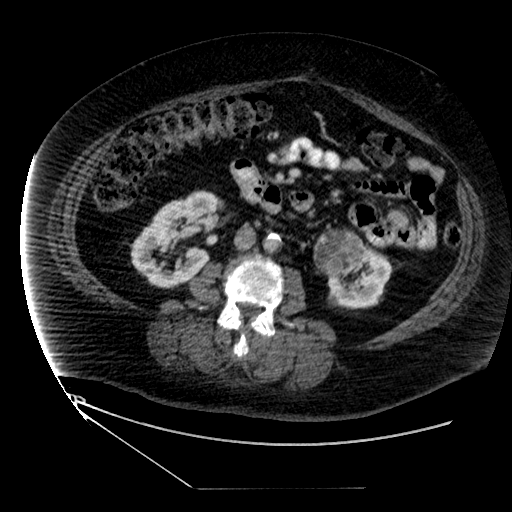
Picture 1: Axial slice of a contrast-enhanced CT, soft-tissue window (W 400, L 90).
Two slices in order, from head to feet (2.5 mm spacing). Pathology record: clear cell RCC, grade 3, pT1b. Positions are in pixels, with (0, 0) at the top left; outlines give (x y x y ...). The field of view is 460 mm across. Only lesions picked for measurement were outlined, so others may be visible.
FINDINGS: A tumor in the left kidney is seen (48 × 40 mm, mean 65 HU); outline (337 229 348 230 355 233 361 240 365 250 364 258 359 265 350 271 341 274 328 274 318 270 313 254 319 235 326 231).
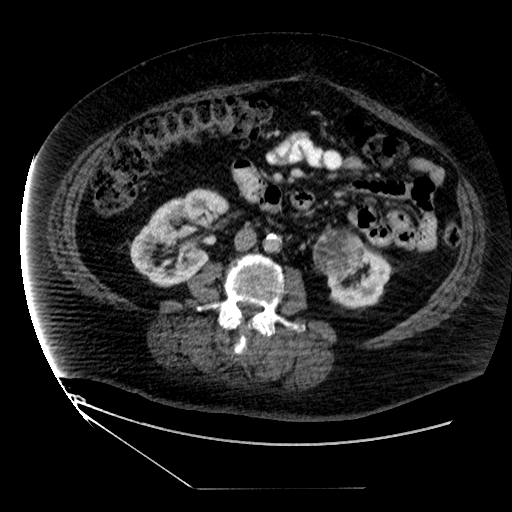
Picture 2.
FINDINGS: Tumor in the left kidney: 48 × 41 mm, mean 65 HU; outline (341 229 349 231 360 239 363 244 365 253 362 261 347 273 331 275 321 272 317 268 313 256 314 245 317 238 328 230).